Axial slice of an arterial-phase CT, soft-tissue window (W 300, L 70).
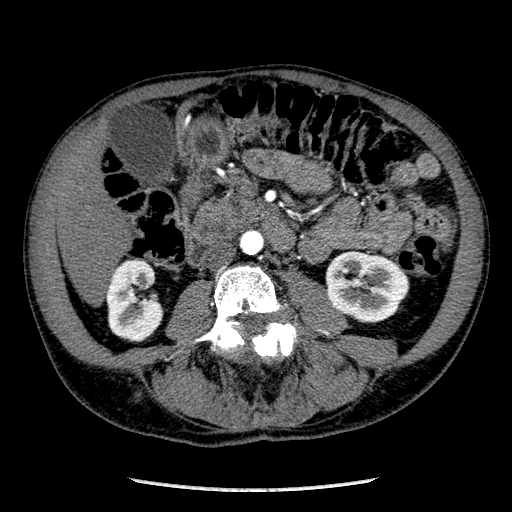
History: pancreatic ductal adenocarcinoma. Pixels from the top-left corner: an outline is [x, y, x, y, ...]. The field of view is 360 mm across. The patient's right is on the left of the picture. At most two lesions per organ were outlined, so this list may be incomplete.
- Mass in the head of the pancreas: 4.4 × 3.1 cm, averaging 55 HU; outline [219, 193, 235, 195, 258, 217, 254, 225, 230, 238, 200, 226, 196, 218, 204, 200]